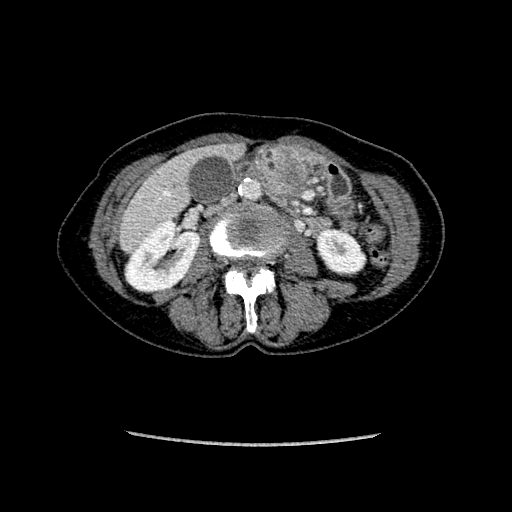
Axial slice of a contrast-enhanced CT, soft-tissue window (W 300, L 70).
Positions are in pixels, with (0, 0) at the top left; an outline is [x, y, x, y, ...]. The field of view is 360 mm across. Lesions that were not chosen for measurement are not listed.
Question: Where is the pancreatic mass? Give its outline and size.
Answer: Outline [292, 145, 300, 150, 307, 167, 307, 174, 288, 196, 273, 197, 263, 187, 258, 171, 259, 164, 271, 158, 279, 146], 40 × 33 mm.
Pathology of the pancreatic mass: pancreatic ductal adenocarcinoma.